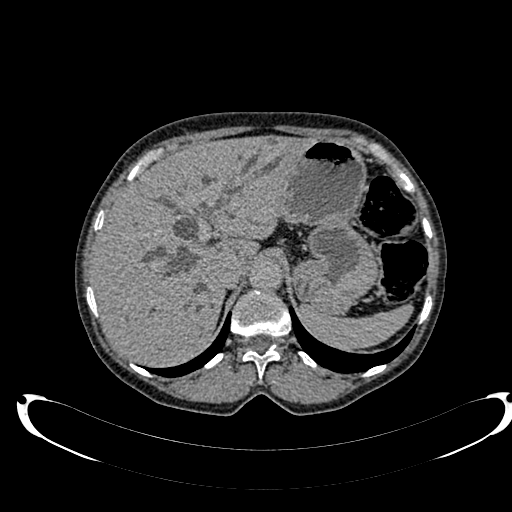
TECHNIQUE: Axial slice of a contrast-enhanced CT, soft-tissue window (W 350, L 50).
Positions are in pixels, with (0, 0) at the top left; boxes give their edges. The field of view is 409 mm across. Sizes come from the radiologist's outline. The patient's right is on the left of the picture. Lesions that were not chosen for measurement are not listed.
FINDINGS: A hepatic lesion is seen (0.8 cm in long axis); box (left=269, top=137, right=277, bottom=144).